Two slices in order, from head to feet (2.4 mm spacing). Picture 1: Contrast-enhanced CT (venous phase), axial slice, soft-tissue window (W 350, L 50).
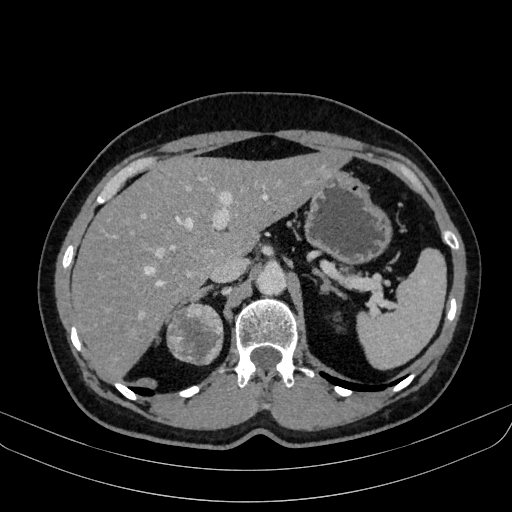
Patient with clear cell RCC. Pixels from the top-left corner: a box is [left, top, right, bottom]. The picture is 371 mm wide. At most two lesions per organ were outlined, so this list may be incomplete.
[{"finding": "mass in the right kidney", "details": "4.5 × 4.1 cm, about 55 HU", "box": "[167, 304, 222, 364]"}]
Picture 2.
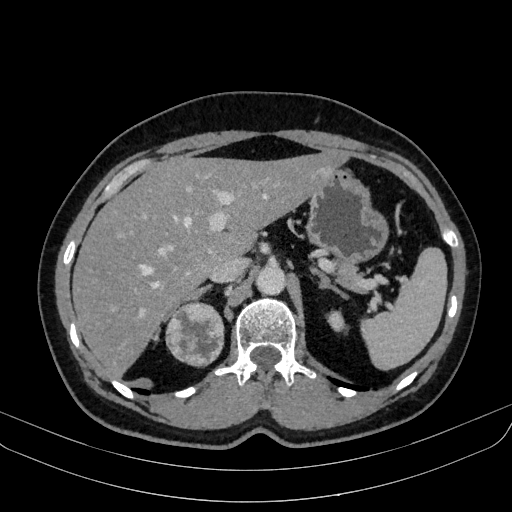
[{"finding": "mass in the right kidney", "details": "4.8 × 4.2 cm, averaging 65 HU", "box": "[165, 302, 223, 366]"}]